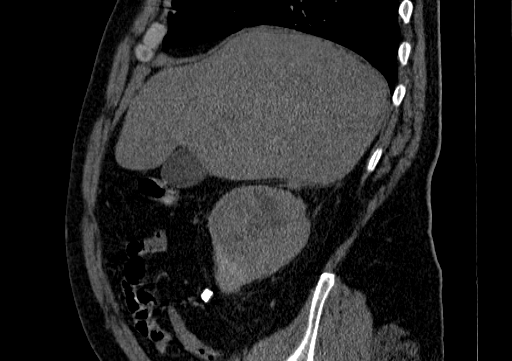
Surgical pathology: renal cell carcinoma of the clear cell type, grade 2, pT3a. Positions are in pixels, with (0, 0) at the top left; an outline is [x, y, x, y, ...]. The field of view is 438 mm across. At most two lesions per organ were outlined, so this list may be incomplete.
[{"finding": "right renal mass", "details": "89 mm in long axis", "outline": "[238, 186, 283, 188, 304, 204, 308, 225, 306, 240, 289, 262, 271, 274, 243, 282, 235, 272, 218, 261, 220, 257, 216, 253, 216, 243, 212, 241, 207, 215, 223, 195]"}]
Sagittal reformat of a contrast-enhanced CT (delayed phase), soft-tissue window.